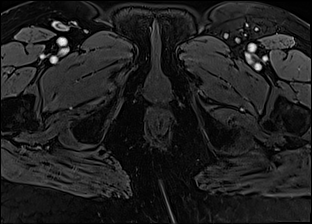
Picture 1: Post-contrast fat-suppressed T1-weighted MRI, axial slice.
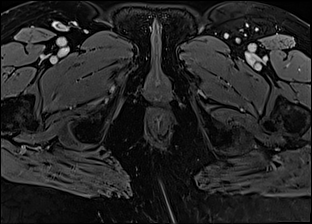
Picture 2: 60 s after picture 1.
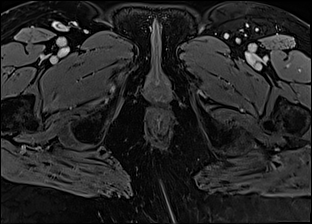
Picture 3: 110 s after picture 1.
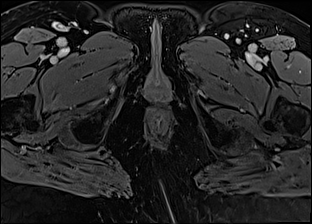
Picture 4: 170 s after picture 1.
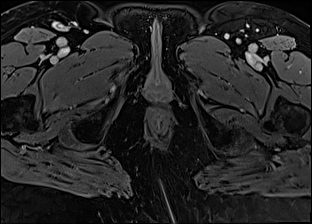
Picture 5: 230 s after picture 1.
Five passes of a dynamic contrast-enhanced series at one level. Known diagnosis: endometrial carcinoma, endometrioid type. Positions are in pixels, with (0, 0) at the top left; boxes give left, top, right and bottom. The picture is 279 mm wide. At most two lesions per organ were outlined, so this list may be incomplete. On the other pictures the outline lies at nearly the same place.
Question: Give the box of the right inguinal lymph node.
Answer: <box>52 20 68 31</box>, 1.6 × 0.8 cm.
Signal of the right inguinal lymph node, relative to picture 1: 1.1× on picture 2, 1.2× on picture 3, 1.1× on picture 4 and 1.2× on picture 5.